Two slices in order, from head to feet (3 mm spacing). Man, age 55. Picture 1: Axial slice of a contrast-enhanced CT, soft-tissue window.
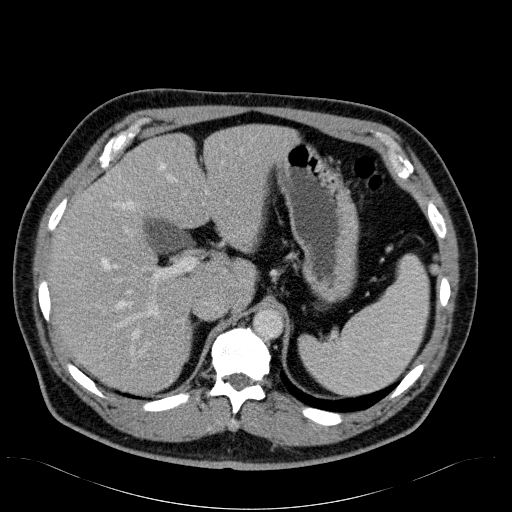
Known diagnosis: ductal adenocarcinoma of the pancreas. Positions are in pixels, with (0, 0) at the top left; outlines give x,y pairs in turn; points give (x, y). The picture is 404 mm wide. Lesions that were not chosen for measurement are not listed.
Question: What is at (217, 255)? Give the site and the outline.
Answer: Edge of the lymph node, 1.0 cm in short axis; outline (210,249,221,250,226,252,228,255,228,259,227,261,225,262,218,263,212,260,207,256,207,251).
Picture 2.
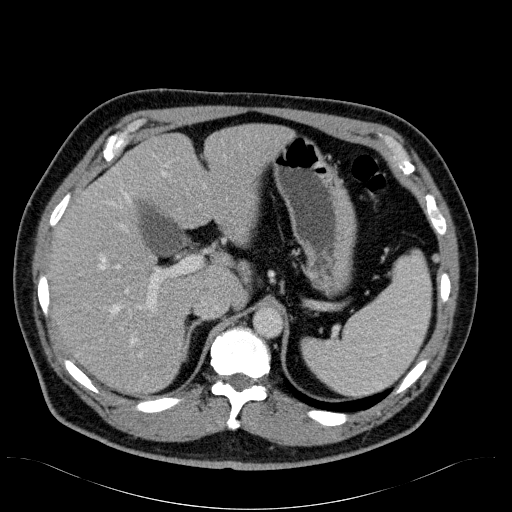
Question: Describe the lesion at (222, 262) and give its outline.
Answer: Lymph node, 1.2 cm in short axis; outline (215,249,223,250,233,255,235,258,235,264,230,266,215,264,209,259,209,253).